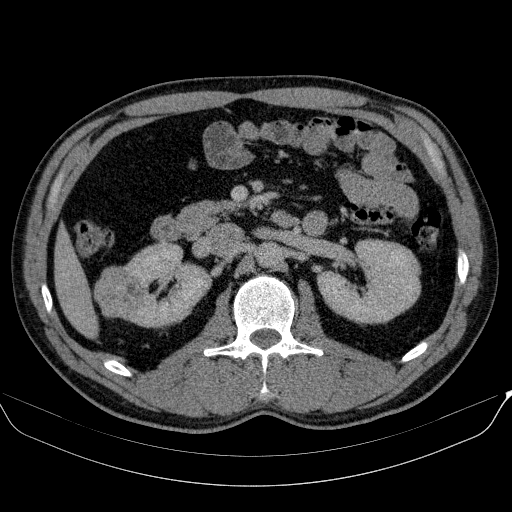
Contrast-enhanced CT, axial slice, soft-tissue window (W 360, L 60).
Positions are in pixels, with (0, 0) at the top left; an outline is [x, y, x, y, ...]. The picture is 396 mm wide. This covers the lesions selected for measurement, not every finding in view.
[{"finding": "mass in the right kidney", "details": "46 × 39 mm, averaging 60 HU", "outline": "[111, 266, 122, 267, 141, 281, 145, 288, 147, 302, 142, 315, 126, 318, 109, 317, 102, 313, 93, 292, 95, 283, 105, 268]"}]
The mass in the right kidney proved to be renal cell carcinoma of the clear cell type.